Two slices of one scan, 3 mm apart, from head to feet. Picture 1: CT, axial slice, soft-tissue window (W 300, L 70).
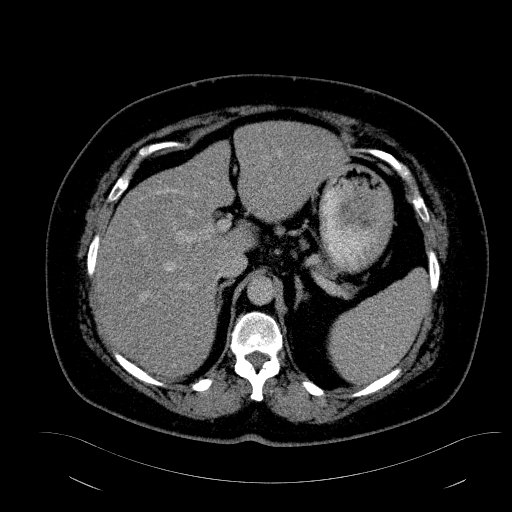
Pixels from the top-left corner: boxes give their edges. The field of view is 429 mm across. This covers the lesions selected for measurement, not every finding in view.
Measured lesion:
- Edge of the perihepatic lymph node: 9 mm in short axis; box (left=245, top=236, right=258, bottom=246)
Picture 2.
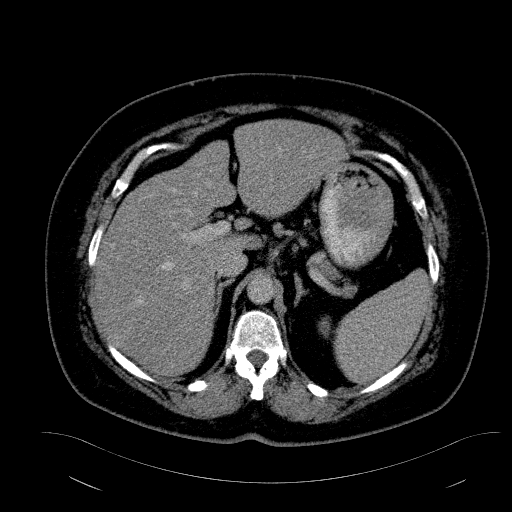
- Perihepatic lymph node: 20 × 15 mm; box (left=240, top=233, right=262, bottom=249)